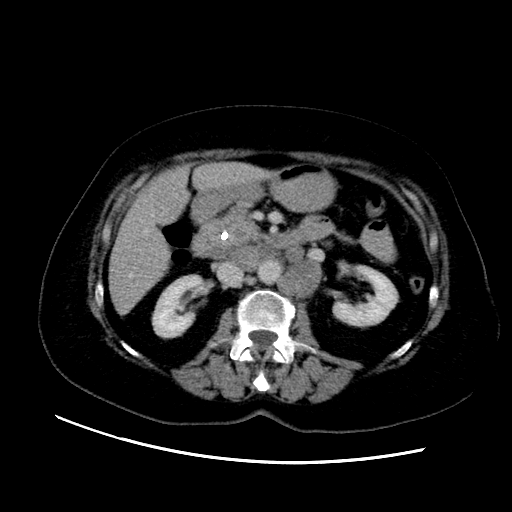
Picture 1: Axial slice of a contrast-enhanced CT, soft-tissue window (W 300, L 70).
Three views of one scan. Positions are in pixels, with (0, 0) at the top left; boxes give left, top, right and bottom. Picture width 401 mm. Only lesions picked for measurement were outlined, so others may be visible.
FINDINGS:
1. The picture shows the edge of the lesion in the pancreas, 1.4 × 1.2 cm; <box>231 226 246 241</box>.
2. Para-aortic lymph node (no. 1): 2.0 cm in short axis, mean 75 HU; <box>232 246 260 271</box>.
3. The picture shows a para-aortic lymph node (no. 2), 3.1 × 2.8 cm, about 60 HU; <box>285 260 321 296</box>.
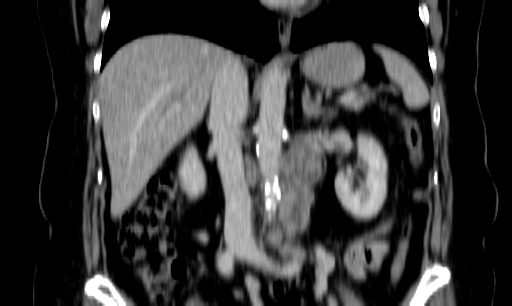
Picture 2: Contrast-enhanced CT, coronal reformat, soft-tissue window (W 300, L 70).
FINDINGS: Para-aortic lymph node (no. 2): 2.8 cm in short axis, averaging 55 HU; <box>283 142 322 186</box>.
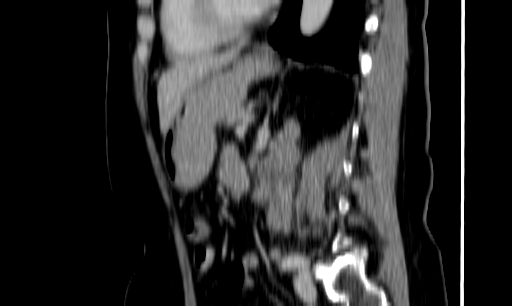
Picture 3: Sagittal reformat of a contrast-enhanced CT, soft-tissue window (W 300, L 70).
FINDINGS: Para-aortic lymph node (no. 2): 4.1 × 2.5 cm, averaging 55 HU; <box>257 138 299 186</box>.
Over the whole scan the para-aortic lymph node (no. 2) measures 3.2 × 2.8 cm across and 3.9 cm from top to bottom, about 16 mL.